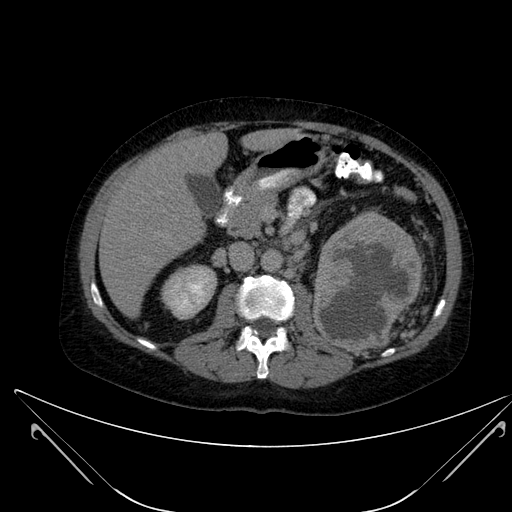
Picture 1: Contrast-enhanced CT (delayed phase), axial slice, soft-tissue window (W 400, L 90), mean of 3 thin slices.
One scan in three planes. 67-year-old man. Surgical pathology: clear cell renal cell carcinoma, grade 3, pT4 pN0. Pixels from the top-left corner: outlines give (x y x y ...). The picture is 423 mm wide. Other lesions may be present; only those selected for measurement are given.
[{"finding": "mass in the left kidney", "details": "116 mm in long axis, mean 50 HU", "outline": "(372 212 391 219 411 236 421 261 420 284 414 301 402 309 389 328 386 345 358 350 347 349 327 340 314 323 315 279 323 246 330 235 357 216)"}]
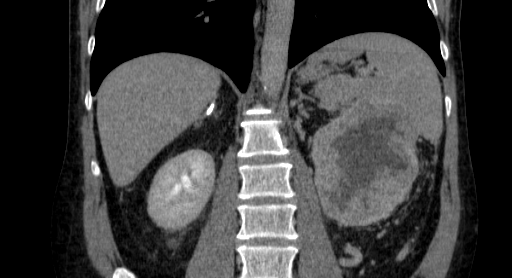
Picture 2: Contrast-enhanced CT (delayed phase), coronal reformat, soft-tissue window (W 400, L 90).
[{"finding": "mass in the left kidney", "details": "113 × 93 mm, mean 55 HU", "outline": "(359 97 388 98 407 106 418 123 420 132 416 140 417 174 407 198 386 217 375 223 360 226 338 223 324 213 318 198 312 158 313 139 318 129 339 114 339 111 337 110 338 104 351 102)"}]
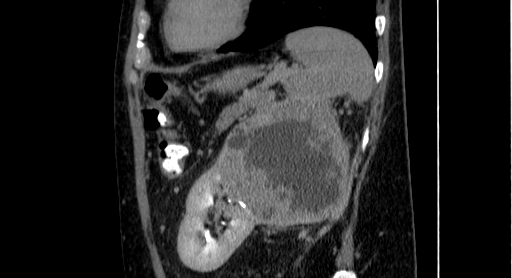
Picture 3: Sagittal reformat of a delayed-phase CT, soft-tissue window (W 400, L 90).
[{"finding": "mass in the left kidney", "details": "120 × 108 mm, about 50 HU", "outline": "(287 97 327 97 332 102 343 137 350 141 347 150 348 171 341 201 328 218 314 223 269 226 257 223 245 210 228 201 212 166 227 135 256 110 252 106 255 104 277 102)"}]
Over the whole scan the mass in the left kidney measures 116 × 86 mm across and 108 mm from top to bottom, about 560 mL.